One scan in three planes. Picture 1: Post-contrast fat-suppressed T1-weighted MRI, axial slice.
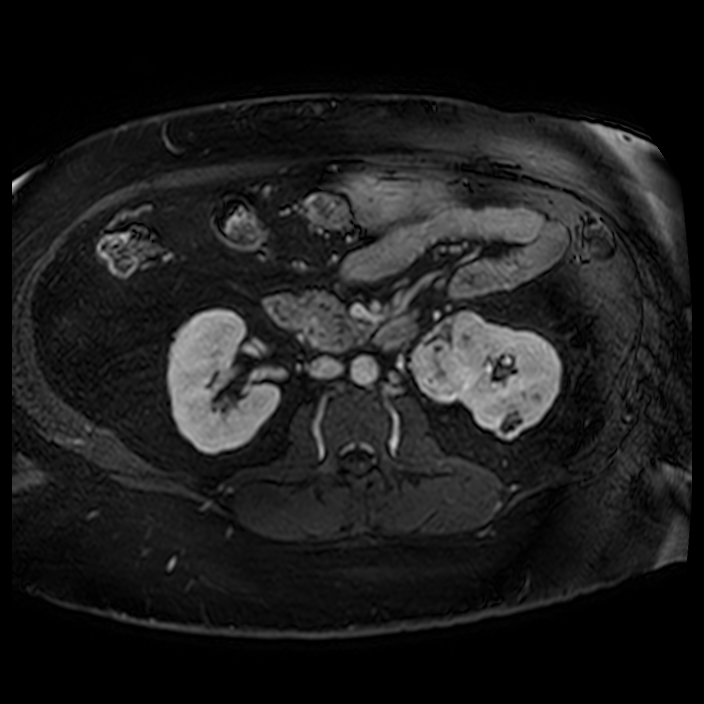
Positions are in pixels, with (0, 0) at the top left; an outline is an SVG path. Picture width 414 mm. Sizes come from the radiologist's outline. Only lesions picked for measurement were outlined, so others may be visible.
The picture shows a left renal mass, 58 × 41 mm; outline M460 312L479 314L491 331V346L481 371L467 389L451 399L435 401L429 399L421 392L413 374L411 356L415 345L430 328L449 316Z.
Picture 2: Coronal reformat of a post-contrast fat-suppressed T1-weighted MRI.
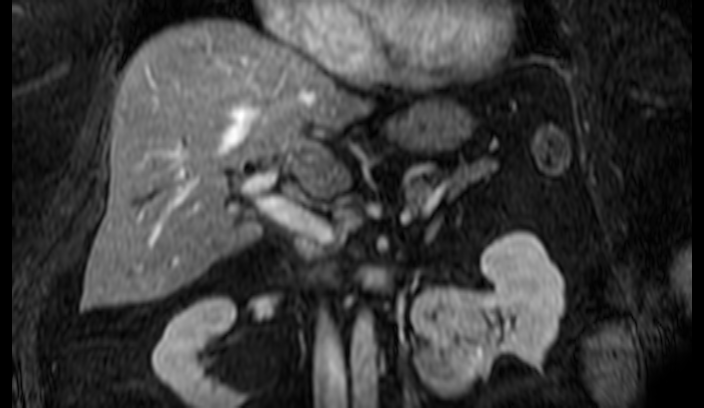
The picture shows a left renal mass, 71 × 45 mm; outline M433 283H456L472 293L485 307L481 312L486 323L481 340L484 363L461 399H439L423 386L418 375L417 340L411 322L413 302L417 293Z.
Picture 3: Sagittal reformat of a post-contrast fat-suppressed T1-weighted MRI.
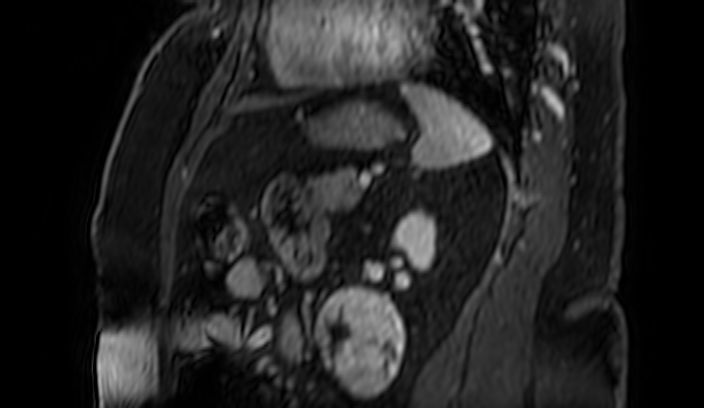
The picture shows a left renal mass, 70 mm in long axis; outline M346 283H367L371 288H379L383 293H389L402 327L403 350L398 362V371L387 387L372 399H351L338 378L323 367L316 340L318 327L316 322L324 301L333 291Z.
In three dimensions the left renal mass is 58 × 41 × 69 mm (long axis, short axis, height), with a volume near 83 mL.
The left renal mass proved to be clear cell RCC.